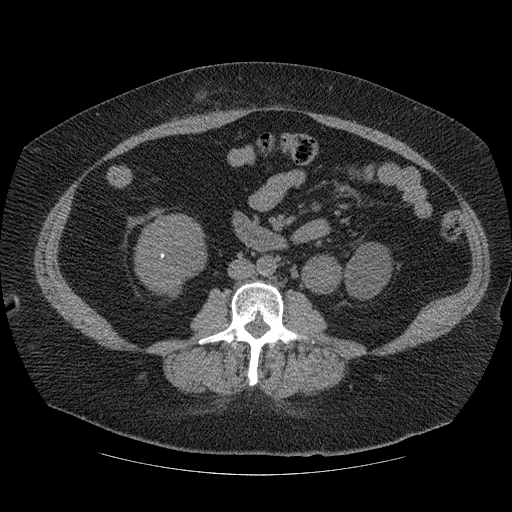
Axial slice of a CT, soft-tissue window.
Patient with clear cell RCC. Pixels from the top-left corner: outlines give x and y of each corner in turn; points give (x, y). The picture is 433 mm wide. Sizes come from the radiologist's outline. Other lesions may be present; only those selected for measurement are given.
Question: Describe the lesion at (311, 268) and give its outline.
Answer: Left renal mass, 35 mm in long axis; <outline>321 255 328 255 334 257 338 263 341 272 341 279 339 285 335 290 329 293 322 294 314 292 306 287 302 279 302 269 307 260 313 257</outline>.